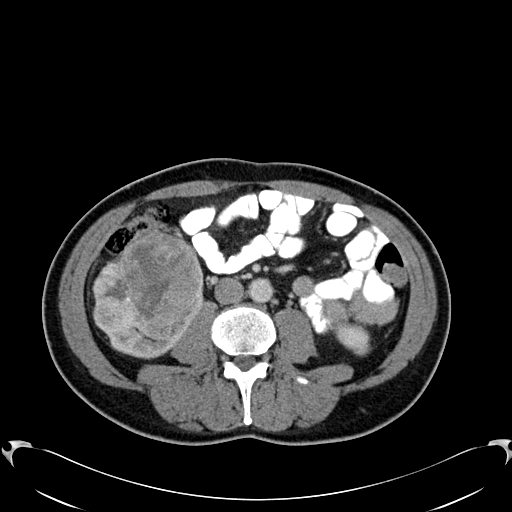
Picture 1: CT, axial slice, soft-tissue window (W 350, L 50).
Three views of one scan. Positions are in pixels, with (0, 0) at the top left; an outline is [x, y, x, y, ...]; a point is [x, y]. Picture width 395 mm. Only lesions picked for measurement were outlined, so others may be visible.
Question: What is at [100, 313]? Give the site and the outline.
Answer: Outlined region in the right kidney; outline [105, 297, 114, 297, 121, 300, 125, 304, 128, 310, 130, 319, 129, 325, 124, 332, 118, 334, 111, 334, 104, 331, 96, 325, 94, 319, 94, 308, 96, 303, 100, 299].
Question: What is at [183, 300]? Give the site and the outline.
Answer: Tumor in the right kidney, 8.9 × 6.0 cm, averaging 60 HU; outline [143, 230, 162, 232, 185, 241, 192, 247, 201, 269, 200, 305, 188, 329, 173, 341, 149, 337, 137, 329, 126, 286, 120, 276, 123, 249, 135, 233].
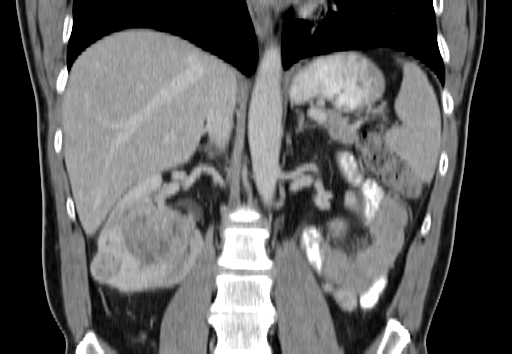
Picture 2: CT, coronal reformat, soft-tissue window (W 350, L 50).
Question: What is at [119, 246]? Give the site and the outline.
Answer: Outlined region in the right kidney; outline [112, 233, 119, 233, 124, 238, 132, 255, 120, 273, 121, 278, 114, 283, 100, 283, 91, 274, 89, 266, 100, 242].
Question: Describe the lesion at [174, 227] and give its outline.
Answer: Tumor in the right kidney, 7.5 × 5.0 cm, averaging 70 HU; outline [146, 202, 184, 215, 193, 228, 199, 231, 199, 251, 194, 262, 187, 267, 139, 267, 126, 237, 120, 232, 108, 231, 107, 222, 117, 216, 116, 207].
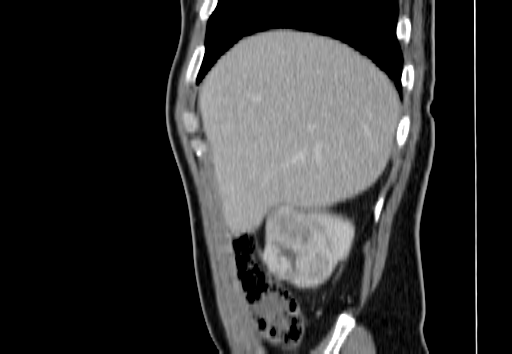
Picture 3: CT, sagittal reformat, soft-tissue window (W 350, L 50).
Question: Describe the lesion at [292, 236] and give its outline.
Answer: Edge of the tumor in the right kidney, 4.5 × 3.4 cm; outline [277, 206, 307, 206, 309, 208, 307, 213, 318, 224, 318, 232, 307, 234, 298, 247, 290, 252, 274, 251, 265, 243, 264, 235, 265, 222, 270, 211].
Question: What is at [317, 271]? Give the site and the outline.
Answer: Outlined region in the right kidney; outline [313, 233, 323, 238, 334, 258, 328, 275, 318, 283, 306, 282, 296, 270, 296, 262, 302, 242].
Tissue diagnosis of the tumor in the right kidney: renal cell carcinoma of the clear cell type.